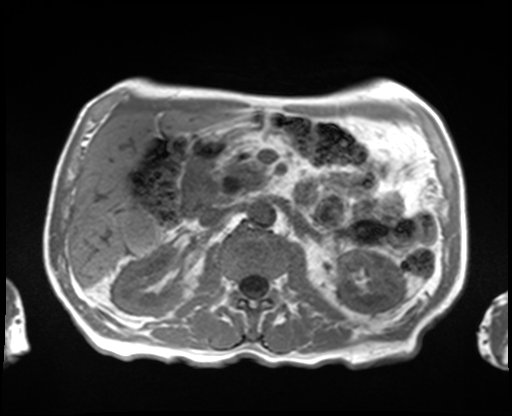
Axial slice of a T1-weighted MRI.
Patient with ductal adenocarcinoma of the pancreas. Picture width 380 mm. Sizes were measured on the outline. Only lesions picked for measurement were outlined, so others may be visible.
- Tumor in the head of the pancreas: 34 mm in long axis